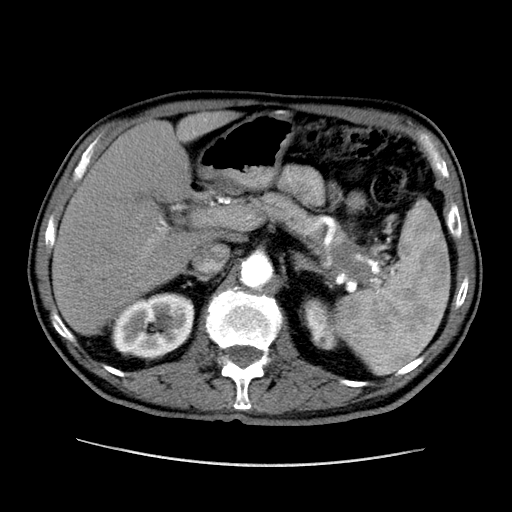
Picture 1: CT, axial slice, soft-tissue window (W 300, L 70).
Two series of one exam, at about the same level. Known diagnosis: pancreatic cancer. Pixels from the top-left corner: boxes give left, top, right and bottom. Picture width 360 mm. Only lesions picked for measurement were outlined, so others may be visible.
FINDINGS: The picture shows a tumor in the pancreas, 35 × 20 mm, averaging 60 HU; <box>330 242 370 282</box>.
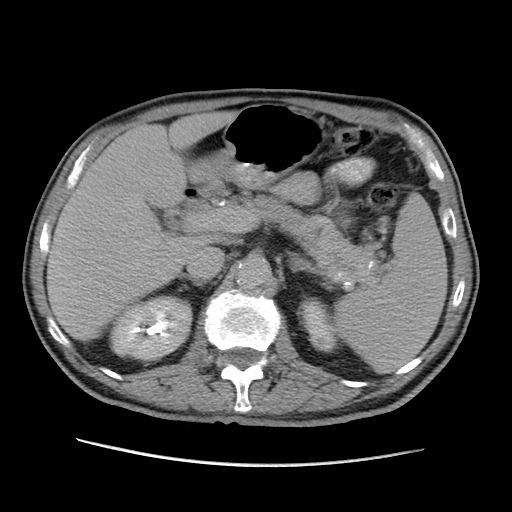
Picture 2: Axial slice of a contrast-enhanced CT (delayed phase), soft-tissue window (W 350, L 50).
FINDINGS: The picture shows a tumor in the pancreas, 36 × 20 mm, about 80 HU; <box>320 249 367 280</box>.
The tumor in the pancreas measures 60 HU on picture 1 and 80 HU on picture 2 (delayed phase).